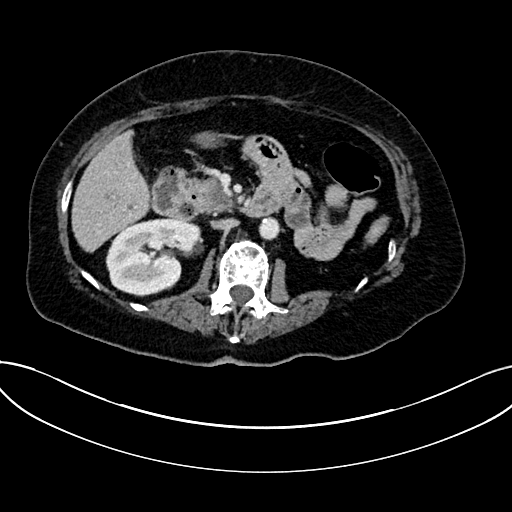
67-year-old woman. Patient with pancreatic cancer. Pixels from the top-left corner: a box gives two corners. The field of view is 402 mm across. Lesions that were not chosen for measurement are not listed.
- Pancreatic mass: 24 × 21 mm, mean 50 HU; box x1=203 y1=179 x2=231 y2=205
Axial slice of a contrast-enhanced CT, soft-tissue window (W 350, L 50).